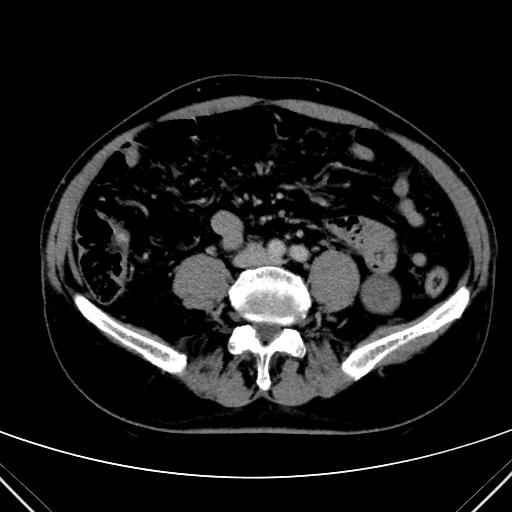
Picture 1: Contrast-enhanced CT, axial slice, soft-tissue window, mean of 3 thin slices.
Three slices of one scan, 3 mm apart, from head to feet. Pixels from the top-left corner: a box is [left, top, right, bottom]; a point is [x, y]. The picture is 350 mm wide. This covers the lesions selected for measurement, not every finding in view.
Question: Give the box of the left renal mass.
Answer: Box [360, 274, 400, 313], 2.9 cm in long axis.
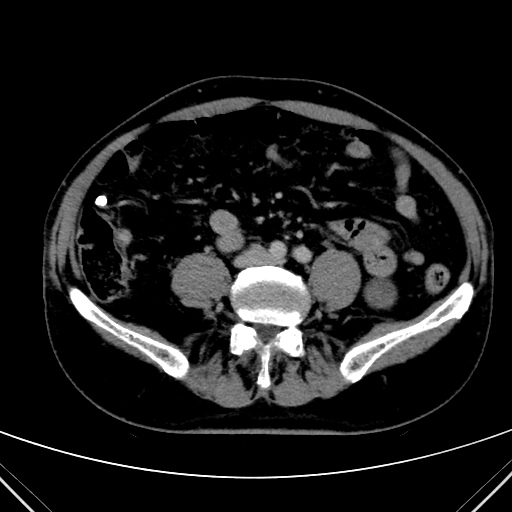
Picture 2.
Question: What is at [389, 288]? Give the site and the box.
Answer: Left renal mass, 2.4 × 2.2 cm; box [364, 278, 397, 309].
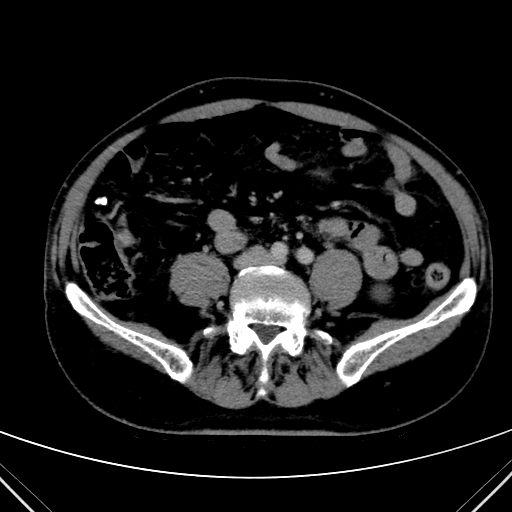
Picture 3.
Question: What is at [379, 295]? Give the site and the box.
Answer: Edge of the left renal mass, 1.6 × 1.4 cm; box [369, 282, 391, 303].
Pathology of the left renal mass: clear cell renal cell carcinoma.